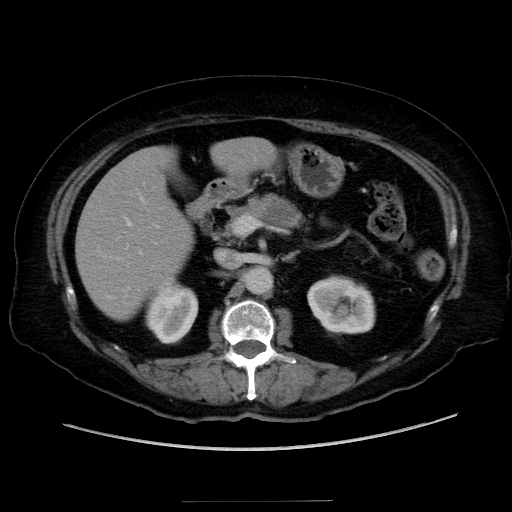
Contrast-enhanced CT, axial slice, soft-tissue window (W 400, L 90).
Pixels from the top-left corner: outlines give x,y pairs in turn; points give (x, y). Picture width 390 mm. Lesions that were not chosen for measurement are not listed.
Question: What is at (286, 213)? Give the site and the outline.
Answer: Tumor in the body of the pancreas, 38 × 24 mm; outline (274,194,282,196,294,203,296,213,291,222,281,225,273,225,253,217,248,209,248,204,250,199,255,197).
The tumor in the body of the pancreas proved to be pancreatic ductal adenocarcinoma.